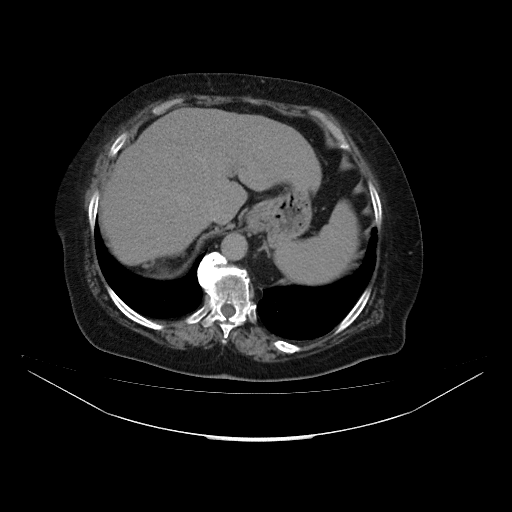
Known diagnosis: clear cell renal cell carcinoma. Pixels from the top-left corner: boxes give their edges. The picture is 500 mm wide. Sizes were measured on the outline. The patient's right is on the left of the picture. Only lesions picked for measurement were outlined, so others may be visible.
Edge of the outlined region in the right kidney: 16 × 12 mm; box (left=155, top=265, right=170, bottom=276). Edge of the tumor thrombus in the inferior vena cava: 9 mm in long axis; box (left=210, top=211, right=218, bottom=217).
Axial slice of a CT, soft-tissue window.